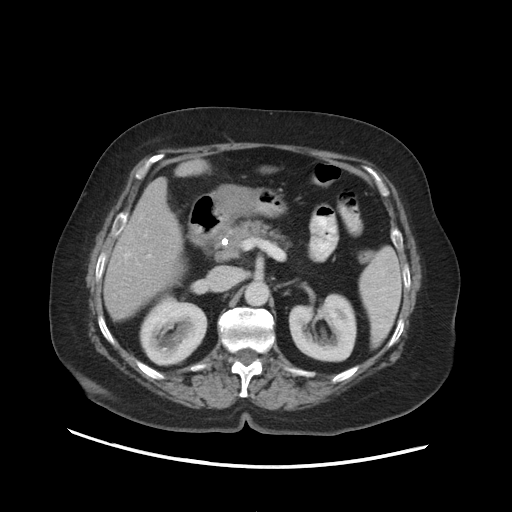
Picture 1: Axial slice of a contrast-enhanced CT, soft-tissue window.
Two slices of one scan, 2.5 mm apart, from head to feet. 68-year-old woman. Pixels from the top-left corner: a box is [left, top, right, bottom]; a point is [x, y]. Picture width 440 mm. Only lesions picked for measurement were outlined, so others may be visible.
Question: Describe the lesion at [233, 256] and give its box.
Answer: Retroperitoneal lymph node, 21 × 11 mm; box [215, 248, 238, 261].
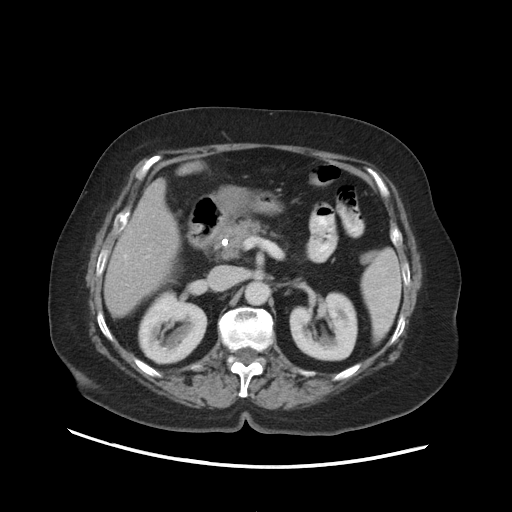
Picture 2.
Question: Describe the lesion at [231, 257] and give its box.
Answer: Retroperitoneal lymph node, 15 × 10 mm; box [221, 248, 238, 259].